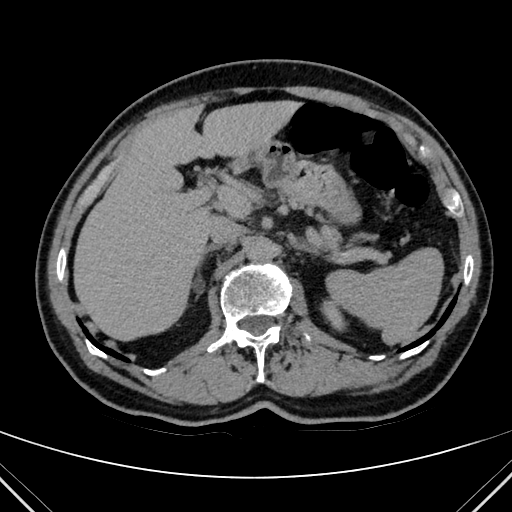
Picture 1: Axial slice of a delayed-phase CT, soft-tissue window.
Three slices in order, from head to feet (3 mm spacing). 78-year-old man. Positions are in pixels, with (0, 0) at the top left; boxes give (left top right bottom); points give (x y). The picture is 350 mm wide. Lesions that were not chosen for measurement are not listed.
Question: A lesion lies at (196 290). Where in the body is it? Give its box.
Answer: Right adrenal lesion, 14 × 8 mm; box (193 275 204 294).
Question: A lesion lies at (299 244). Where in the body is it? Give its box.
Answer: Lesion in the left adrenal gland, 7 × 7 mm; box (296 237 305 246).
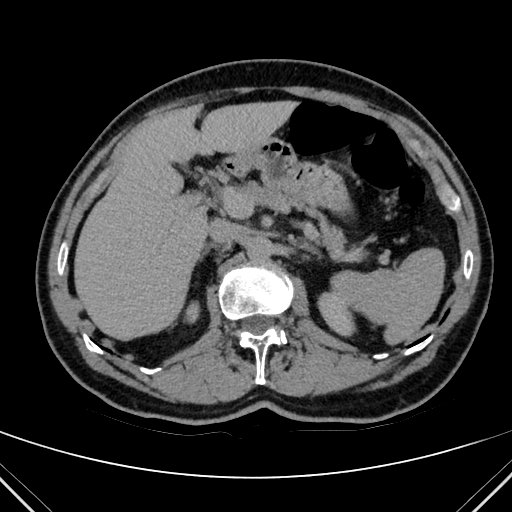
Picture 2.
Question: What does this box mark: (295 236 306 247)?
Answer: Lesion in the left adrenal gland, 9 mm in long axis.
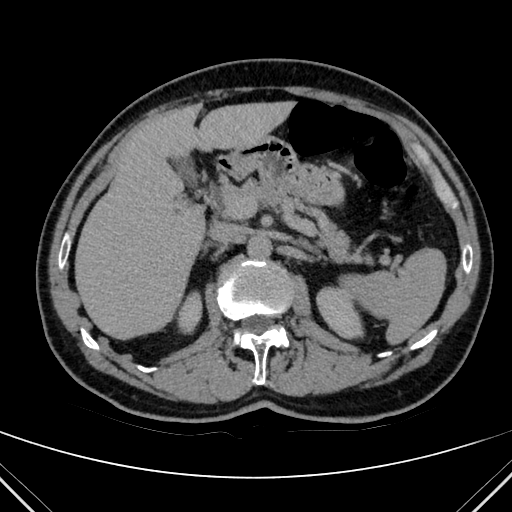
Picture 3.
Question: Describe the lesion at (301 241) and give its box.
Answer: Edge of the lesion in the left adrenal gland, 5 × 4 mm; box (298 237 304 243).